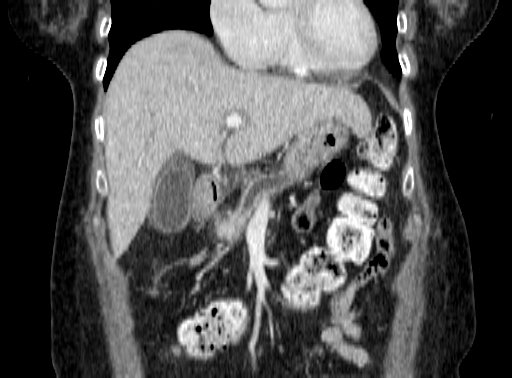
Venous-phase CT, coronal reformat, soft-tissue window (W 350, L 50).
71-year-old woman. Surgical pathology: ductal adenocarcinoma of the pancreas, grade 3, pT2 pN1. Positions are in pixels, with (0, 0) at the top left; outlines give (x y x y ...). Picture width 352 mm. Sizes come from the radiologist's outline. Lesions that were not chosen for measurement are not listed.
Selected for measurement:
- Mass in the head of the pancreas: 27 × 14 mm, mean 115 HU; outline (235 211 250 211 250 216 247 219 247 223 243 231 236 238 229 239 224 236 219 235 217 231 219 226 231 217)